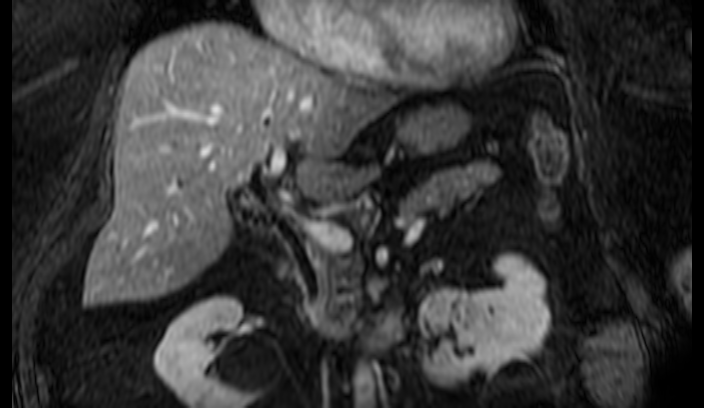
TECHNIQUE: Post-contrast fat-suppressed T1-weighted MRI, coronal reformat.
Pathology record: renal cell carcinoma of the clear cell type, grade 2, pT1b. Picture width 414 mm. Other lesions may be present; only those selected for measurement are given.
FINDINGS: A tumor in the left kidney is seen (62 × 44 mm).